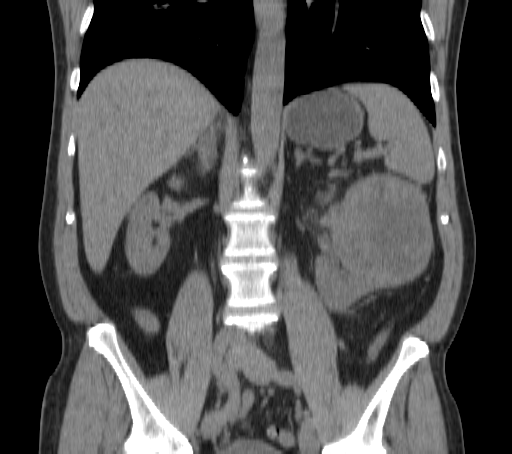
CT without IV contrast, coronal reformat, soft-tissue window (W 400, L 40).
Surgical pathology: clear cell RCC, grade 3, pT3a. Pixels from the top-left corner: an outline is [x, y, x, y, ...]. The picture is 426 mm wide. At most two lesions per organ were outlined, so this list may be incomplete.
- Left renal mass: 98 mm in long axis, about 25 HU; outline [370, 173, 391, 173, 410, 181, 425, 195, 428, 206, 431, 243, 428, 261, 422, 272, 413, 280, 395, 287, 370, 287, 345, 269, 334, 249, 332, 231, 346, 196, 345, 192]